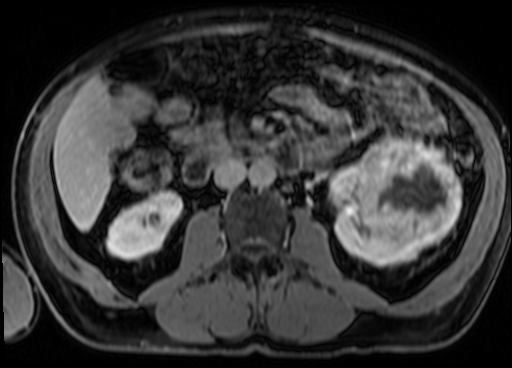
Post-contrast fat-suppressed T1-weighted MRI, axial slice.
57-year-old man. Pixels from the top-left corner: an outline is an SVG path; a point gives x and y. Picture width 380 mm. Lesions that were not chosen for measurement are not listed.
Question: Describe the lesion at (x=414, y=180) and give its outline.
Answer: Mass in the left kidney, 88 × 78 mm; outline M384 136H396L412 141L434 152L456 173L460 185V210L455 224L449 233L422 242H386L377 240L364 227L360 220L359 163L363 153L373 141Z.
Pathology of the mass in the left kidney: clear cell renal cell carcinoma.